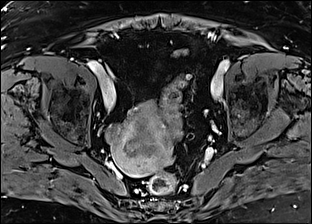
Picture 1: Axial slice of a post-contrast fat-suppressed T1-weighted MRI.
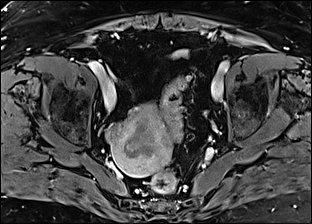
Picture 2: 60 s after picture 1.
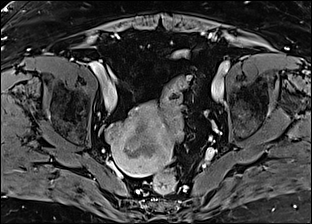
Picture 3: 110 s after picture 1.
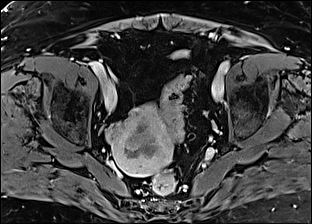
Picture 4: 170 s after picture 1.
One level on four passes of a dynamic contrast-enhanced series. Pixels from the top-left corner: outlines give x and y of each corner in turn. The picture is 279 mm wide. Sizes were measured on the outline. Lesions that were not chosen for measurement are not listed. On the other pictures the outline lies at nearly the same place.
- Tumor-bearing uterus: 71 × 55 mm; <outline>155 101 157 112 171 140 173 154 167 165 147 176 132 176 124 173 116 162 112 147 114 137 131 108</outline>
Tissue diagnosis of the tumor in the uterus: endometrial carcinoma, endometrioid type.